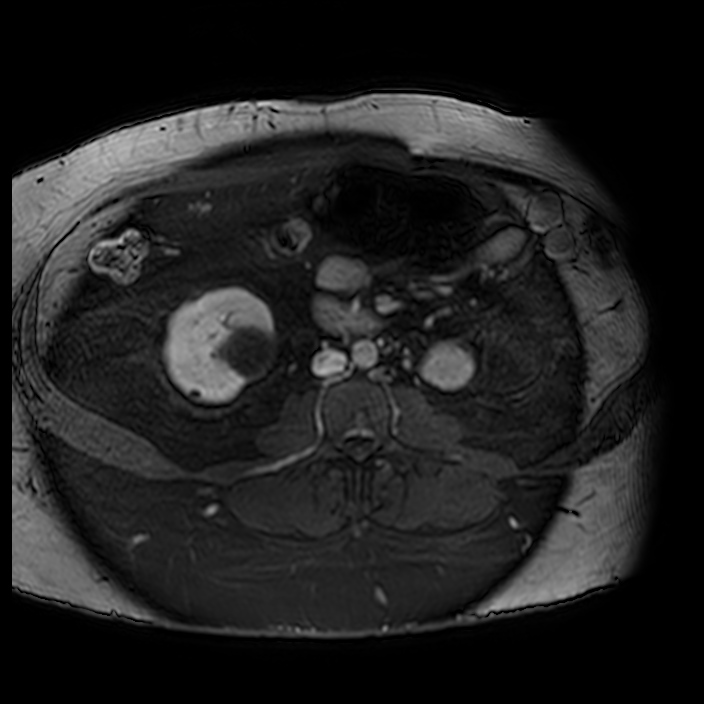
Axial slice of a post-contrast fat-suppressed T1-weighted MRI.
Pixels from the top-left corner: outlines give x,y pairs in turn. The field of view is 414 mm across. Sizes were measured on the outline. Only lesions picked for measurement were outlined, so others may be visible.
- Mass in the left kidney: 32 × 29 mm; outline (451,342,470,351,473,358,473,371,466,384,458,388,446,389,430,383,423,377,421,361,432,345)
The mass in the left kidney proved to be clear cell renal cell carcinoma.